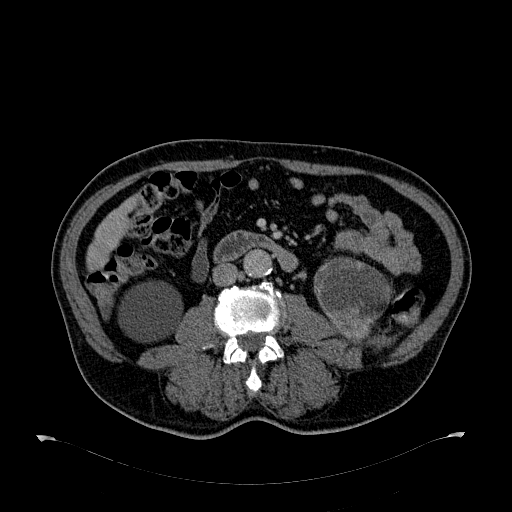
Axial slice of a contrast-enhanced CT (venous phase), soft-tissue window (W 400, L 90), mean of 3 thin slices.
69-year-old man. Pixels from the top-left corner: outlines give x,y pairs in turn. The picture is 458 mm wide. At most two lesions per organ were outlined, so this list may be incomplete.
- Tumor in the left kidney: 80 × 62 mm, mean 25 HU; outline (349,257,364,262,379,271,388,284,388,307,378,317,374,334,369,339,358,340,337,327,326,315,315,294,313,275,330,259)
The tumor in the left kidney proved to be renal cell carcinoma of the clear cell type.